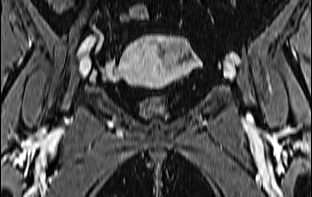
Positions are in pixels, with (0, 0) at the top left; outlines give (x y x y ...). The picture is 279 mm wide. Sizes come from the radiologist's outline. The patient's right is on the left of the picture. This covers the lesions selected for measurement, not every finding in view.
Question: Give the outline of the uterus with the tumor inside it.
Answer: Outline (152 34 186 38 200 59 200 64 181 80 156 89 138 86 115 72 128 44 137 38), 77 × 49 mm.
Tissue diagnosis of the tumor in the uterus: endometrial carcinoma, endometrioid type.
Post-contrast fat-suppressed T1-weighted MRI, coronal reformat.